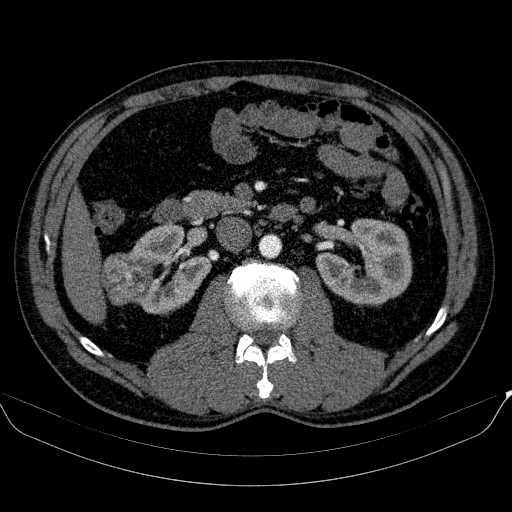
Picture 1: Arterial-phase CT, axial slice, soft-tissue window (W 400, L 90).
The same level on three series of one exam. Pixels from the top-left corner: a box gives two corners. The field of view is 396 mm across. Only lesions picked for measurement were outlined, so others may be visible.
- Mass in the right kidney: 41 × 38 mm, averaging 70 HU; box x1=100 y1=254 x2=150 y2=304
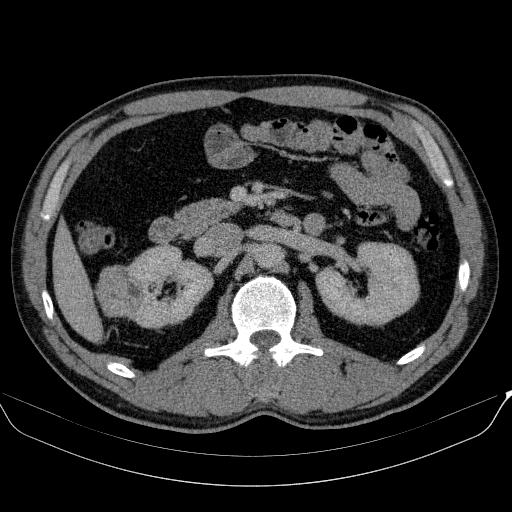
Picture 2: Axial slice of a contrast-enhanced CT, soft-tissue window (W 360, L 60).
- Mass in the right kidney: 45 mm in long axis, mean 60 HU; box x1=94 y1=266 x2=146 y2=316
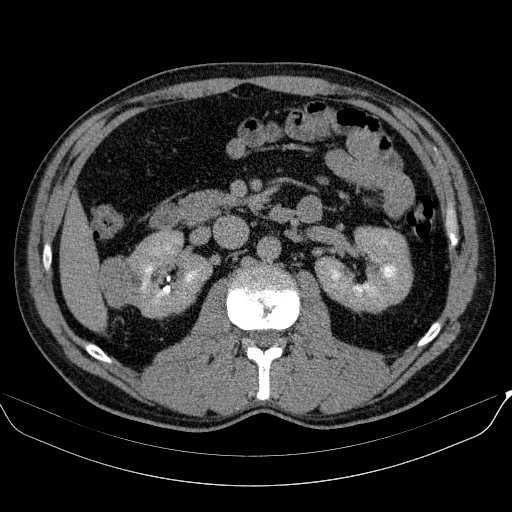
Picture 3: Contrast-enhanced CT, axial slice, soft-tissue window (W 350, L 50).
- Mass in the right kidney: 41 mm in long axis, mean 45 HU; box x1=99 y1=255 x2=141 y2=307
Mean attenuation of the mass in the right kidney: 70 HU on picture 1 (arterial phase), 60 HU on picture 2 and 45 HU on picture 3.
The mass in the right kidney proved to be clear cell renal cell carcinoma.